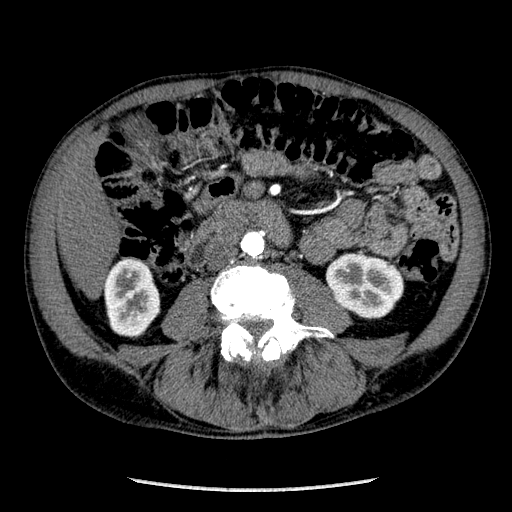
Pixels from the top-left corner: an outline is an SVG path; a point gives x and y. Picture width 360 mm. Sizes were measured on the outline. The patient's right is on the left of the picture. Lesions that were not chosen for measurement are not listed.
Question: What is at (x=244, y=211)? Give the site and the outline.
Answer: Pancreatic head mass, 3.4 × 2.1 cm; outline M225 201H241L259 215V227L254 229H231L220 222L216 215V208Z.
Tissue diagnosis of the pancreatic head mass: ductal adenocarcinoma of the pancreas.
Contrast-enhanced CT (arterial phase), axial slice, soft-tissue window (W 300, L 70).